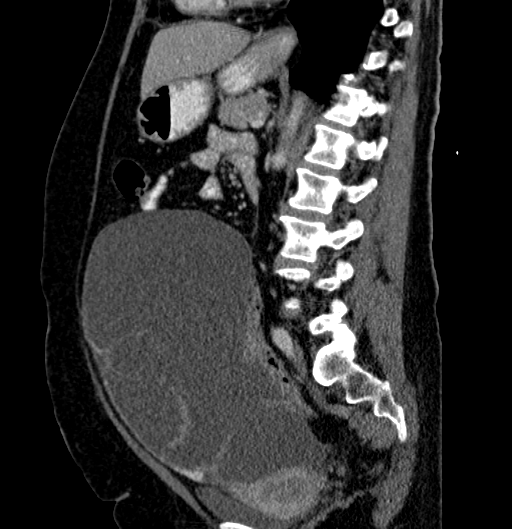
Sagittal reformat of a venous-phase CT, soft-tissue window (W 450, L 110).
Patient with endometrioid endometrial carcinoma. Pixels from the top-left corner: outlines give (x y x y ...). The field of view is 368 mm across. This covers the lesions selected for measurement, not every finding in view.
Uterus (wall and tumor together): 252 mm in long axis; outline (183 209 198 210 233 227 242 235 250 252 247 323 250 327 252 344 260 361 269 369 267 373 273 377 286 401 298 410 311 416 309 425 317 440 313 442 318 443 316 447 331 453 329 454 332 458 333 467 320 473 325 478 323 488 317 496 321 500 314 507 292 520 275 520 271 516 259 513 236 499 236 497 225 492 228 487 197 482 175 472 154 457 126 424 102 379 83 322 82 303 85 271 94 240 98 236 95 234 104 227 148 210).